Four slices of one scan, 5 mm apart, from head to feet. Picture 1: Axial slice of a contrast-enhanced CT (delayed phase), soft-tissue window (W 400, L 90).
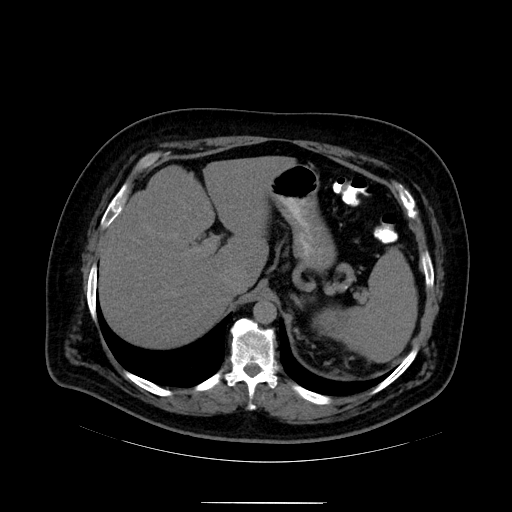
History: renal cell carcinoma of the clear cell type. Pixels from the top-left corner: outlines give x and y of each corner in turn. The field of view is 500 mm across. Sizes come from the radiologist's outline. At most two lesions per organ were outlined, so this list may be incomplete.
FINDINGS: Outer part of the mass in the left kidney: 35 × 31 mm; <outline>326 307 336 307 341 309 347 319 347 326 344 333 339 338 332 338 319 333 313 326 312 321 316 312</outline>.
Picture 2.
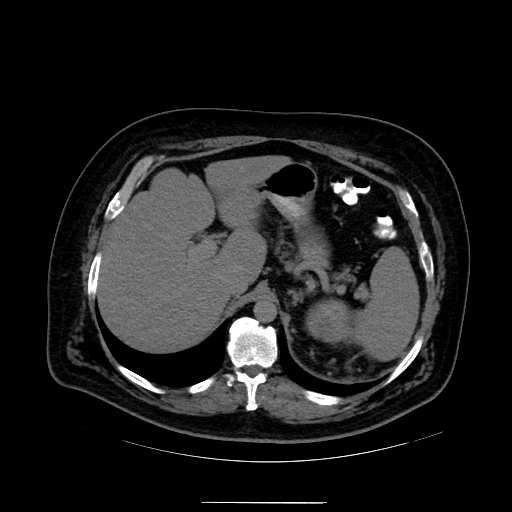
FINDINGS: Outer part of the mass in the left kidney: 50 × 45 mm; <outline>325 298 334 298 344 302 351 317 352 336 332 343 313 338 309 333 305 320 310 306</outline>.
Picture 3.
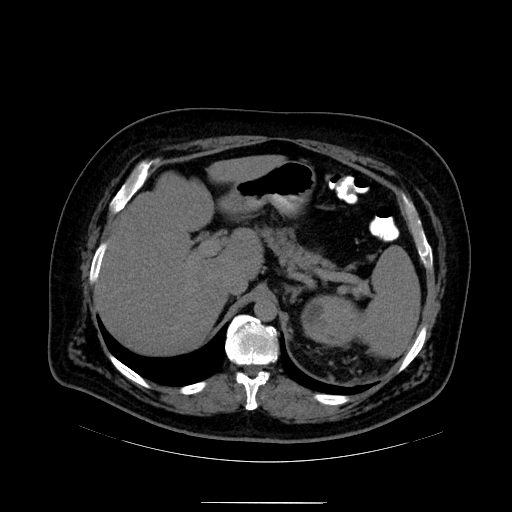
FINDINGS: Edge of the mass in the left kidney: 62 mm in long axis; <outline>325 294 345 297 361 315 361 333 357 338 342 345 316 341 306 335 302 326 304 307 313 297</outline>.
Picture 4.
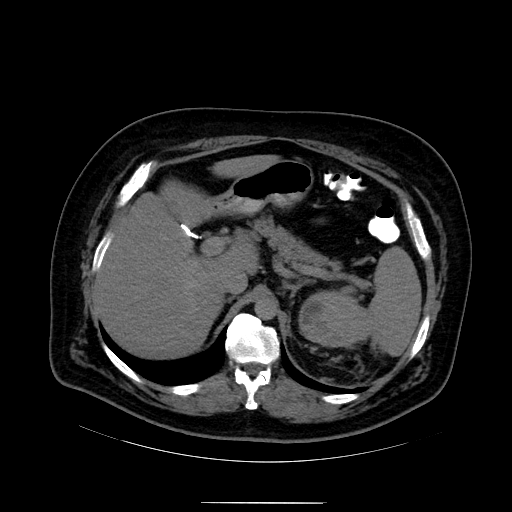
FINDINGS: Mass in the left kidney: 74 × 54 mm, about 60 HU; <outline>323 290 349 294 371 312 373 319 371 330 365 338 345 346 313 342 303 336 299 326 299 311 303 300</outline>.